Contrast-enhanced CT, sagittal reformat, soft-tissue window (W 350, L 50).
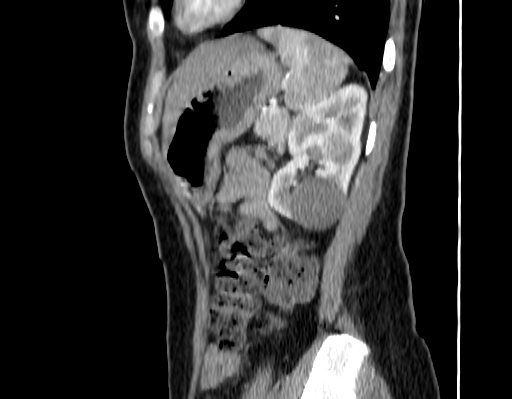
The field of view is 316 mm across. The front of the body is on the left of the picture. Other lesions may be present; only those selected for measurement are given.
A mass in the left kidney is seen (37 × 34 mm, about 45 HU).
Tissue diagnosis of the mass in the left kidney: clear cell RCC.